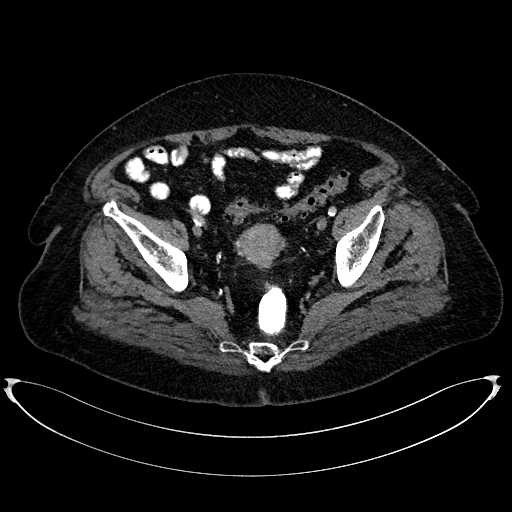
Contrast-enhanced CT (venous phase), axial slice, soft-tissue window.
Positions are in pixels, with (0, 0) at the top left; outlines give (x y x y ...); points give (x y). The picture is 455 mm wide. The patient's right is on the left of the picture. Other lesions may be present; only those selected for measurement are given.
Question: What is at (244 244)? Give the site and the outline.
Answer: Uterus with the tumor inside it, 44 × 39 mm; outline (260 224 269 225 276 228 285 242 285 246 271 265 265 267 255 265 240 254 237 247 239 236 252 226).
Tissue diagnosis of the tumor in the uterus: endometrioid endometrial carcinoma.